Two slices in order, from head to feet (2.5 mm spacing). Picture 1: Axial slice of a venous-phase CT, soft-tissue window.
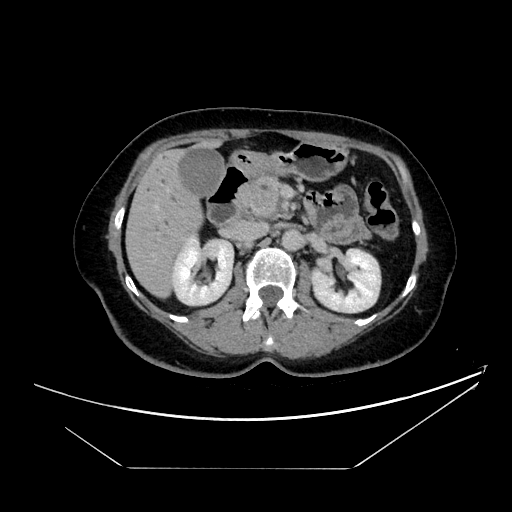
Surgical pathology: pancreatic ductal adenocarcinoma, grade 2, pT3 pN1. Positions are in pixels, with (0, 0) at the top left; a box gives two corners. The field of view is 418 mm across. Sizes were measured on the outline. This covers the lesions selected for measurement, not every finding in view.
FINDINGS: A pancreatic head mass is seen (3.2 × 3.0 cm); box x1=241 y1=177 x2=277 y2=214.
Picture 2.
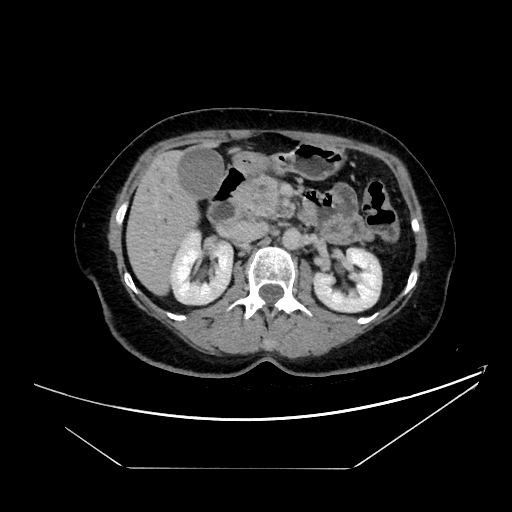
FINDINGS: A pancreatic head mass is seen (3.5 × 3.0 cm); box x1=238 y1=177 x2=277 y2=213.